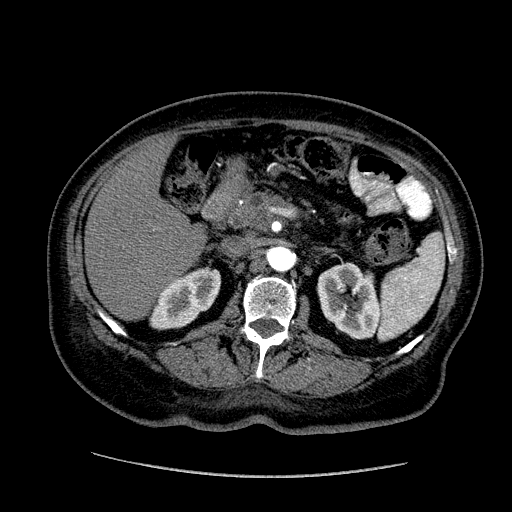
Contrast-enhanced CT, axial slice, soft-tissue window (W 300, L 70).
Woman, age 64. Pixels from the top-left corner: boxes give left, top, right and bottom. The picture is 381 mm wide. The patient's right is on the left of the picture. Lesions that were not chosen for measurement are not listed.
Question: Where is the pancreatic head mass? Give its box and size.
Answer: <box>254 209 268 223</box>, 13 mm in long axis.
Pathology of the pancreatic head mass: ductal adenocarcinoma of the pancreas.